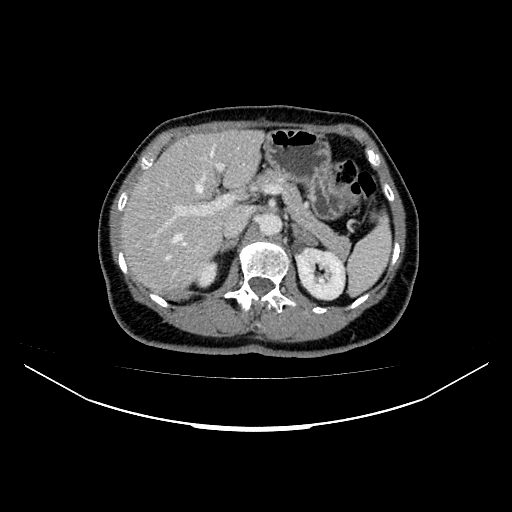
Axial slice of a venous-phase CT, soft-tissue window (W 350, L 50), mean of 3 thin slices.
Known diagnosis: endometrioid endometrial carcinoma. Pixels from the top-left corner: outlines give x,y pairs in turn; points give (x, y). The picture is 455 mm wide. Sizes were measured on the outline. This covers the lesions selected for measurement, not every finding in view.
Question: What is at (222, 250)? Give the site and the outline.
Answer: Whole right adrenal gland, 20 × 8 mm, averaging 55 HU; outline (237,239,237,243,234,248,223,253,219,252,220,247,225,242).
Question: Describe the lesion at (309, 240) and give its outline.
Answer: Retroperitoneal lymph node, 11 mm in short axis, averaging 55 HU; outline (290,223,294,223,310,233,316,241,316,246,309,245,297,240,292,231).